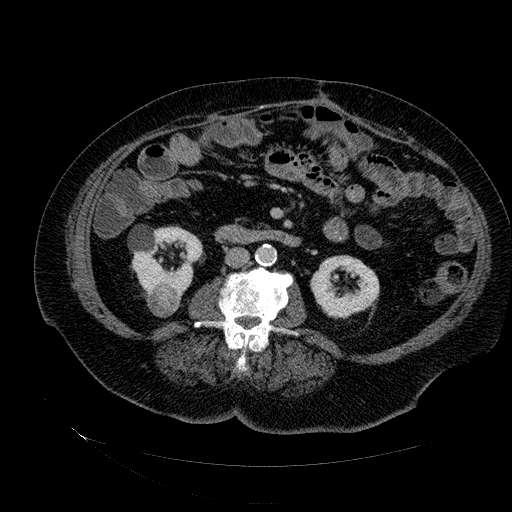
Picture 1: Axial slice of a contrast-enhanced CT, soft-tissue window, mean of 5 thin slices.
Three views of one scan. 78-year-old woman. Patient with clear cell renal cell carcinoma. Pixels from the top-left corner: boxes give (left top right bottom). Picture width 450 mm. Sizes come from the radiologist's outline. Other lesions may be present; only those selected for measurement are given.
The picture shows a tumor in the right kidney, 31 × 28 mm; box (147 282 179 316).
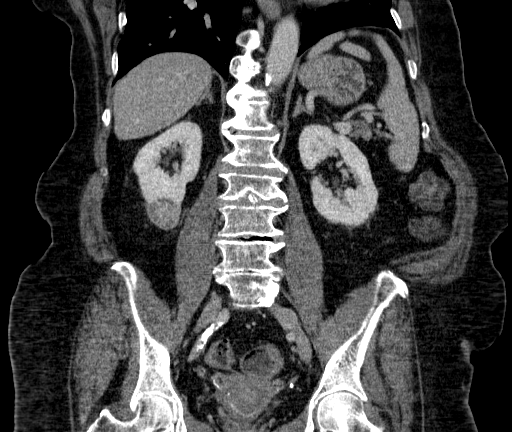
Picture 2: Contrast-enhanced CT, coronal reformat, soft-tissue window (W 400, L 90).
Tumor in the right kidney: 31 × 28 mm; box (147 198 180 229).
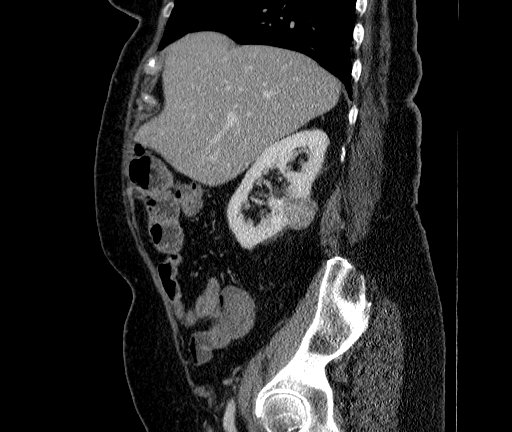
Picture 3: Sagittal reformat of a contrast-enhanced CT, soft-tissue window.
Tumor in the right kidney: 33 × 31 mm; box (282 198 317 229).
Over the whole scan the tumor in the right kidney measures 32 × 28 mm across and 28 mm from top to bottom, about 14 mL. Pathologic stage pT1a, which fits its size.